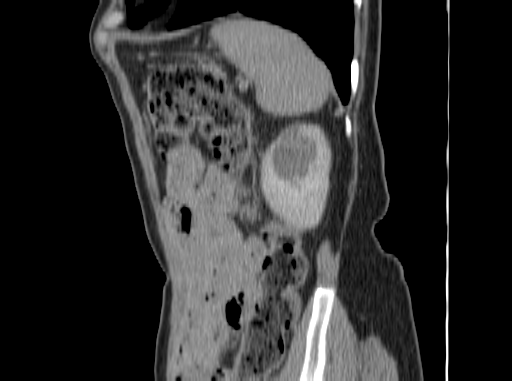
Contrast-enhanced CT (delayed phase), sagittal reformat, soft-tissue window (W 400, L 50).
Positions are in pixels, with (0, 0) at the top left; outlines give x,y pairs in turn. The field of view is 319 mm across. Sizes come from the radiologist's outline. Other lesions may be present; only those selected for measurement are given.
- Tumor in the left kidney: 39 × 28 mm, mean 45 HU; outline (300,121,317,141,314,163,305,179,278,179,271,170,270,150,285,128)
The tumor in the left kidney proved to be clear cell RCC.